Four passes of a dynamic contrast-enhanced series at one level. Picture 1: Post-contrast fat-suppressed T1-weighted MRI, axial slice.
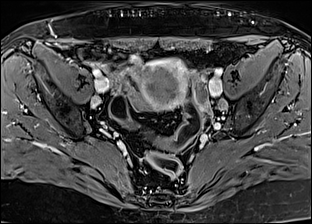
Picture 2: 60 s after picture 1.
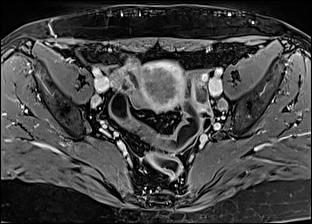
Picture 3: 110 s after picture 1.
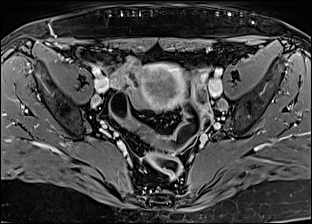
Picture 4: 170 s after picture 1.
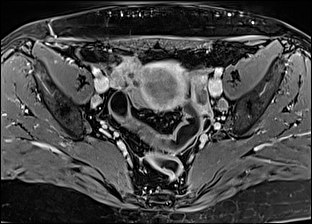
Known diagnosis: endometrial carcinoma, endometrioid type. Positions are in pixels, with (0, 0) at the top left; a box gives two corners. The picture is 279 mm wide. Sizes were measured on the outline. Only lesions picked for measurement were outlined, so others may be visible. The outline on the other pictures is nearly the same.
The picture shows a right pelvic lymph node, 0.9 cm in short axis; box x1=90 y1=94 x2=102 y2=108. The picture shows the uterus, 4.7 × 4.5 cm; box x1=140 y1=60 x2=185 y2=111. The picture shows a left pelvic lymph node, 1.2 × 1.0 cm; box x1=217 y1=98 x2=228 y2=111.